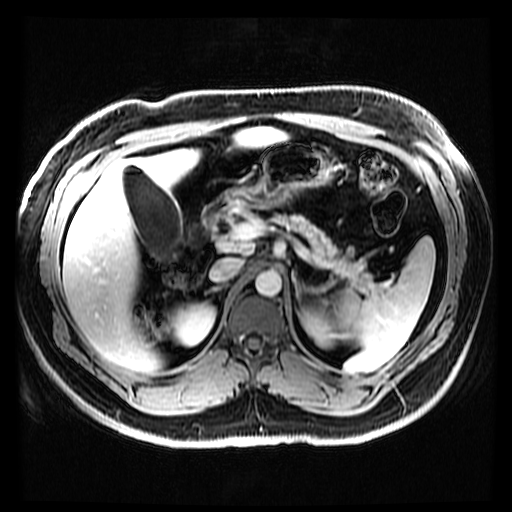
Axial slice of a post-contrast fat-suppressed T1-weighted MRI.
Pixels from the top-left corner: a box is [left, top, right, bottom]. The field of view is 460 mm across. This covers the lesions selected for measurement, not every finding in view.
The picture shows a retroperitoneal lymph node, 37 × 12 mm; box [215, 241, 255, 255].